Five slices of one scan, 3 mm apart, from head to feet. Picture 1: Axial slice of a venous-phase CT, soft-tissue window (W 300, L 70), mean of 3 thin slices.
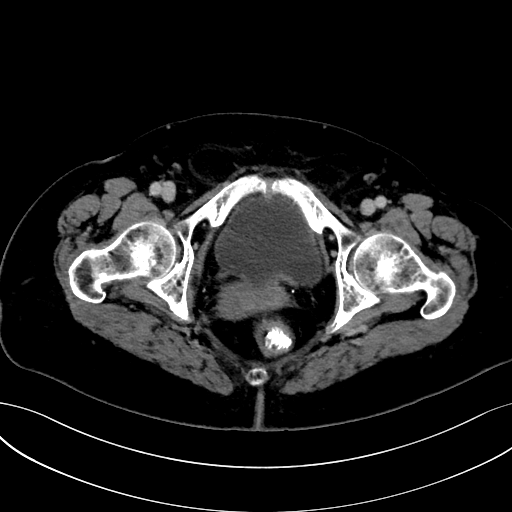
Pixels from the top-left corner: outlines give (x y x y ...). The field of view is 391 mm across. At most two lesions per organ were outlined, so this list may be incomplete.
Uterus (wall and tumor together): 5.8 × 3.0 cm, mean 40 HU; outline (233 282 243 282 254 288 278 285 289 293 291 300 287 305 234 321 222 320 217 313 218 291 224 284).
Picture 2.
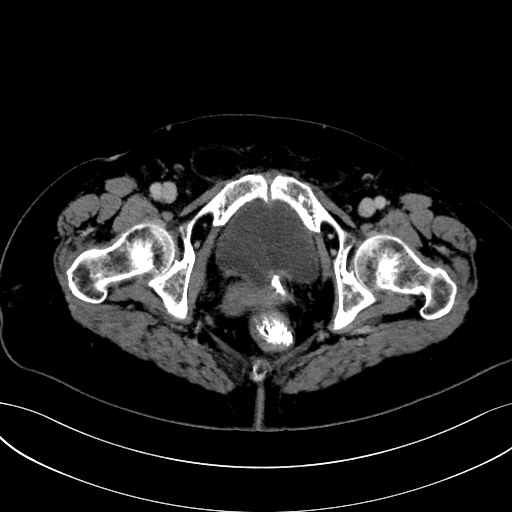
The picture shows the uterus, 5.1 cm in long axis, averaging 40 HU; outline (234 282 244 283 252 289 270 289 286 298 282 305 256 305 237 316 228 316 221 311 225 292).
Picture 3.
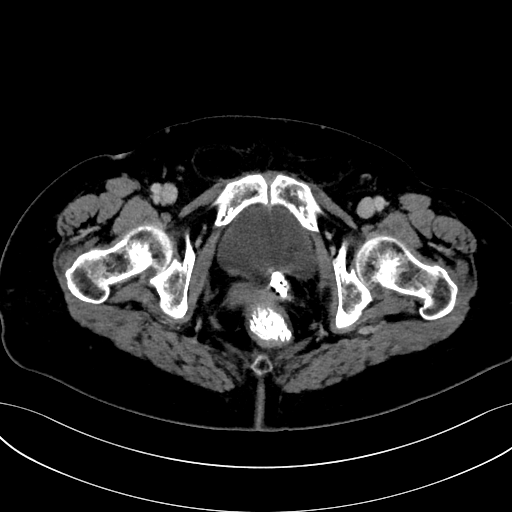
The picture shows the edge of the uterus, 4.1 × 1.8 cm; outline (236 282 267 290 278 297 274 301 247 301 230 308 225 303 230 287).
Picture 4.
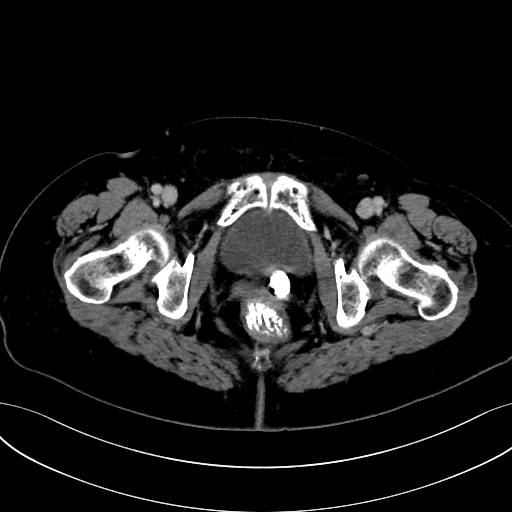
Edge of the uterus: 3.0 cm in long axis; outline (238 280 242 280 247 282 253 288 266 290 268 292 268 294 267 296 261 297 255 295 245 294 237 297 230 295 230 291 235 281).
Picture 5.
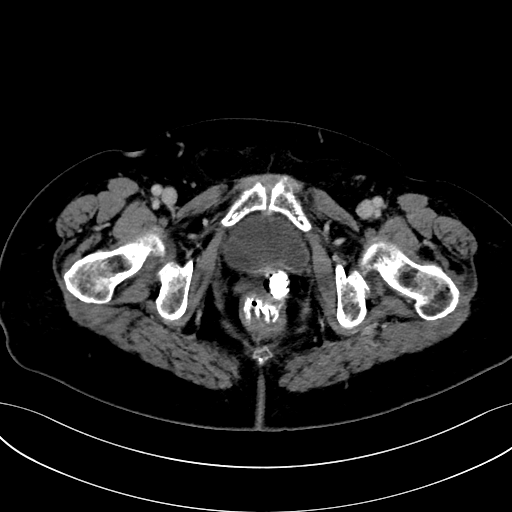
The outer part of the uterus is seen (1.4 × 0.9 cm); outline (242 280 248 281 248 287 241 293 235 293 234 286 236 282).
The tumor in the uterus proved to be endometrioid endometrial carcinoma.